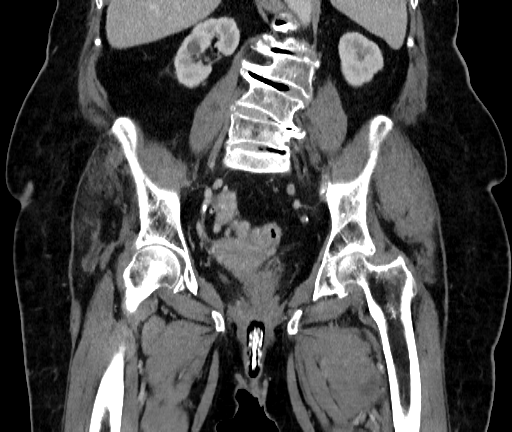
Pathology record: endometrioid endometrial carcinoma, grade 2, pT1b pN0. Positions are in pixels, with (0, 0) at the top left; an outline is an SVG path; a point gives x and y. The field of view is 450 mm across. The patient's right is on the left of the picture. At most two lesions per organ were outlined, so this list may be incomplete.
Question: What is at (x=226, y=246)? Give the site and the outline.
Answer: Tumor-bearing uterus, 6.2 × 4.7 cm, averaging 55 HU; outline M222 237H233L241 239V242L269 246L275 253L271 255L269 262L260 263L266 265H258L256 270L269 268L272 270L270 277L272 279L266 282L257 293H242L239 280L229 270L222 267L221 261L217 260L211 253L212 244L221 240Z.
Coronal reformat of a venous-phase CT, soft-tissue window (W 360, L 60).